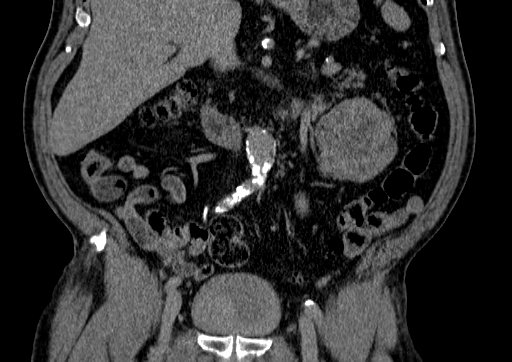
TECHNIQUE: Coronal reformat of a contrast-enhanced CT, soft-tissue window (W 400, L 90).
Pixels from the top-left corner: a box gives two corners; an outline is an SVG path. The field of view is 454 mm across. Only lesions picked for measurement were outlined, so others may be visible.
FINDINGS:
1. Edge of the retroperitoneal lymph node: 1.1 × 1.0 cm; box x1=276 y1=108 x2=287 y2=119.
2. Left renal mass: 8.0 × 7.2 cm, averaging 45 HU; outline M350 98H367L374 103L372 106L388 112L394 123L391 125L390 136L397 144V151L383 170L361 182H342L338 178H329L319 170L321 166L317 161L323 154L317 143L316 123L338 103Z.
IMPRESSION: Pathology of the left renal mass: clear cell renal cell carcinoma.